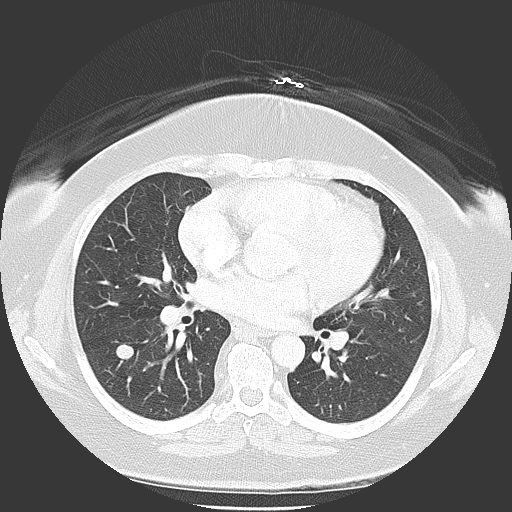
Picture 1: Axial slice of a CT through the chest, lung window (W 1500, L −600).
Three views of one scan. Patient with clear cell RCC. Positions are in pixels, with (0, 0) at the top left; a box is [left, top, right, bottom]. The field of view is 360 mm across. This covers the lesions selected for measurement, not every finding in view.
A metastasis in the right lung is seen (13 × 10 mm); box [116, 345, 133, 358].
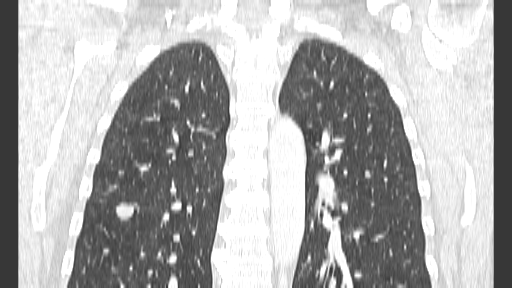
Picture 2: CT, coronal reformat, lung window (W 1500, L −600).
Metastasis in the right lung: 13 mm in long axis; box [116, 203, 133, 219].
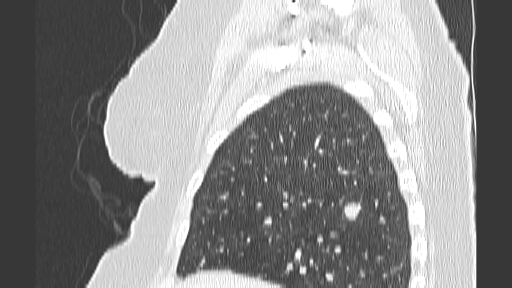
Picture 3: CT, sagittal reformat, lung window (W 1500, L −600).
The picture shows a metastasis in the right lung, 12 × 10 mm; box [345, 203, 358, 219].
In three dimensions the metastasis in the right lung is 13 × 10 mm across and 12 mm from top to bottom, with a volume near 0.8 mL.